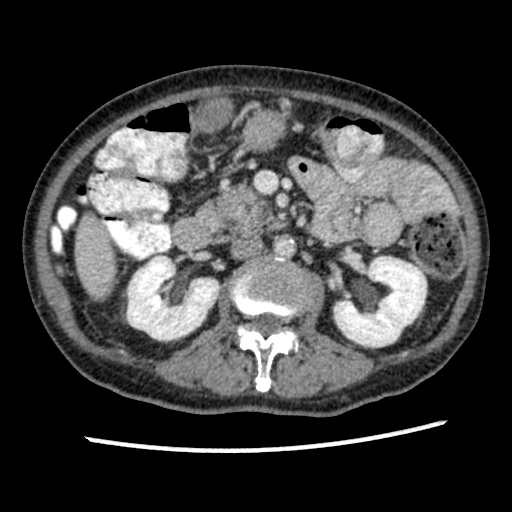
Picture 1: Axial slice of a contrast-enhanced CT, soft-tissue window (W 350, L 50).
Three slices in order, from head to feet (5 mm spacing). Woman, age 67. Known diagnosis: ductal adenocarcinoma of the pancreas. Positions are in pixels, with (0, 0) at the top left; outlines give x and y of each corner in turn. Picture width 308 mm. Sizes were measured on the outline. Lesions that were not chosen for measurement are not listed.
A tumor in the head of the pancreas is seen (26 mm in long axis, averaging 80 HU); <outline>236 184 242 184 251 189 254 194 253 203 250 210 244 218 235 222 223 221 218 216 216 211 217 200 225 195 232 186</outline>.
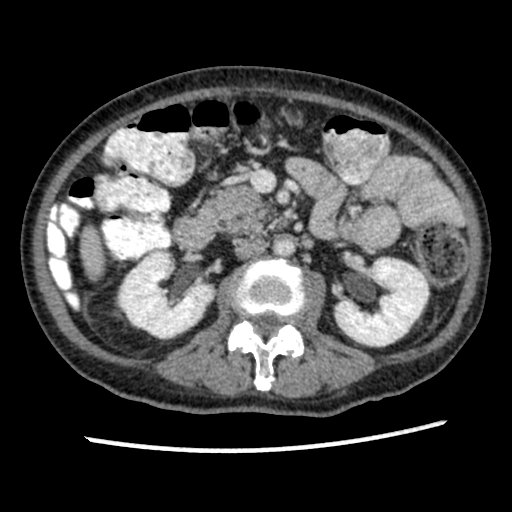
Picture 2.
A tumor in the head of the pancreas is seen (27 mm in long axis, about 85 HU); <outline>243 185 254 194 254 202 251 210 245 218 230 222 221 220 213 211 212 204 213 199 232 186</outline>.
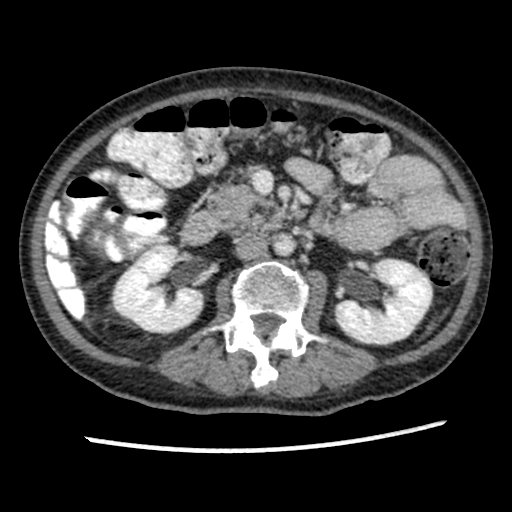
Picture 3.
A tumor in the head of the pancreas is seen (29 mm in long axis, averaging 85 HU); <outline>244 186 254 194 255 198 252 210 241 220 222 220 210 211 209 200 218 192 229 187</outline>.